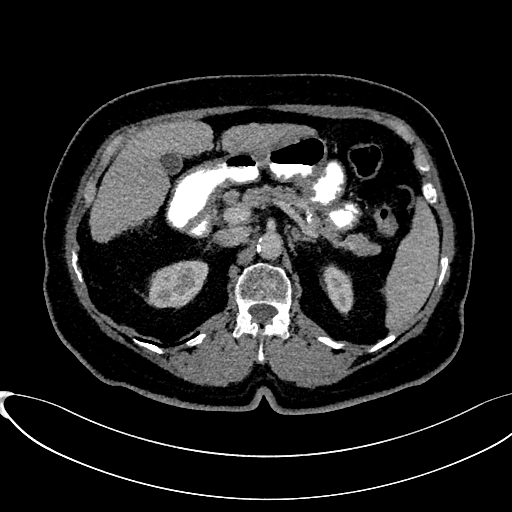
Axial slice of a venous-phase CT, soft-tissue window (W 300, L 70).
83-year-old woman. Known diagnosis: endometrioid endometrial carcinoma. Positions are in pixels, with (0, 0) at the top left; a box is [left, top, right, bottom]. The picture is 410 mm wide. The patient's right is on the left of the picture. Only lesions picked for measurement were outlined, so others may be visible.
Selected for measurement:
- Perihepatic lymph node: 12 mm in short axis; box [223, 189, 238, 204]